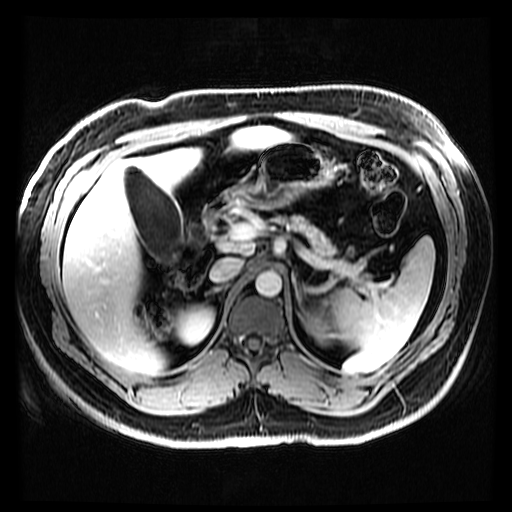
Post-contrast fat-suppressed T1-weighted MRI, axial slice.
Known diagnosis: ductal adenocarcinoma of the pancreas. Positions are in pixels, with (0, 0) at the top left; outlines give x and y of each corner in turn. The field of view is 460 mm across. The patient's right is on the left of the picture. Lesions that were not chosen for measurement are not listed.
[{"finding": "retroperitoneal lymph node", "details": "37 × 12 mm", "outline": "<outline>218 242 252 242 254 243 255 249 252 254 249 255 241 255 233 252 222 253 216 251 215 245</outline>"}]